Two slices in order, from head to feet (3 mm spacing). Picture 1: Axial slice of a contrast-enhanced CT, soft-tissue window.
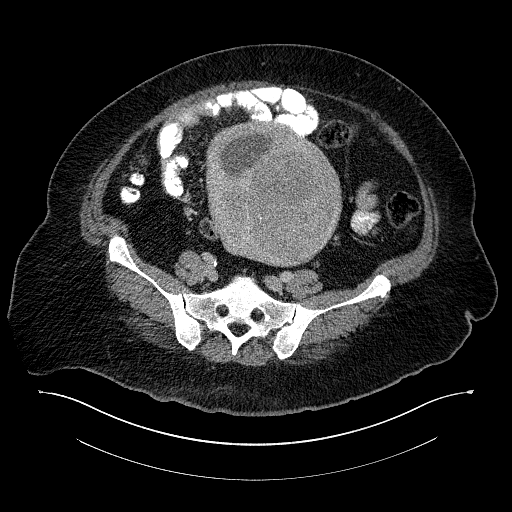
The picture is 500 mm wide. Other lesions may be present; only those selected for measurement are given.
FINDINGS: Uterus with the tumor inside it: 153 × 130 mm.
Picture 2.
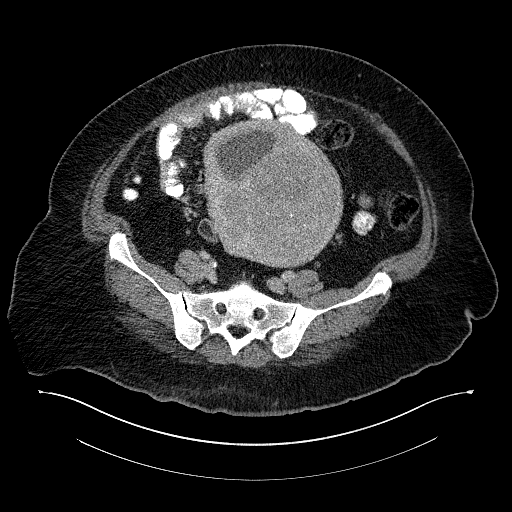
FINDINGS: Uterus with the tumor inside it: 155 × 132 mm.
IMPRESSION: The tumor in the uterus proved to be endometrial carcinoma, endometrioid type.